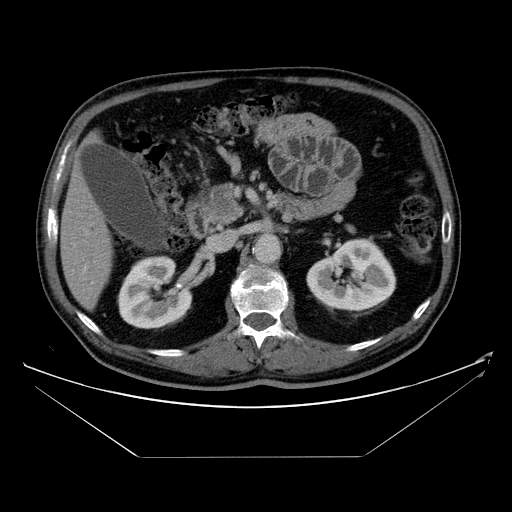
Picture 1: Axial slice of a contrast-enhanced CT, soft-tissue window (W 400, L 90).
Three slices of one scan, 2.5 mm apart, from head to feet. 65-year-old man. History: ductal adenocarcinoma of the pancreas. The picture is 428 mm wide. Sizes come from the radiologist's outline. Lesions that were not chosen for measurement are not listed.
A mass in the head of the pancreas is seen (35 mm in long axis, mean 70 HU).
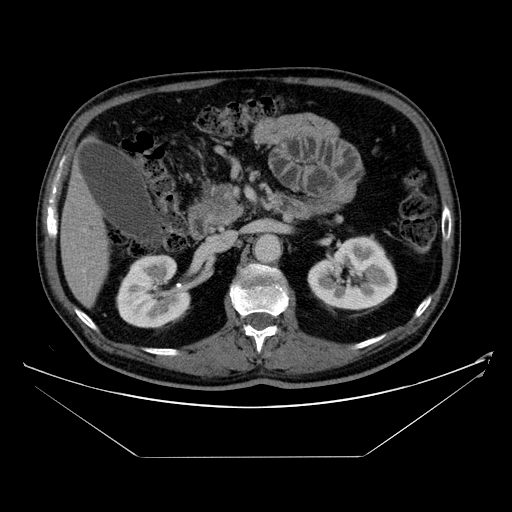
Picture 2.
The picture shows a mass in the head of the pancreas, 37 mm in long axis, mean 70 HU.
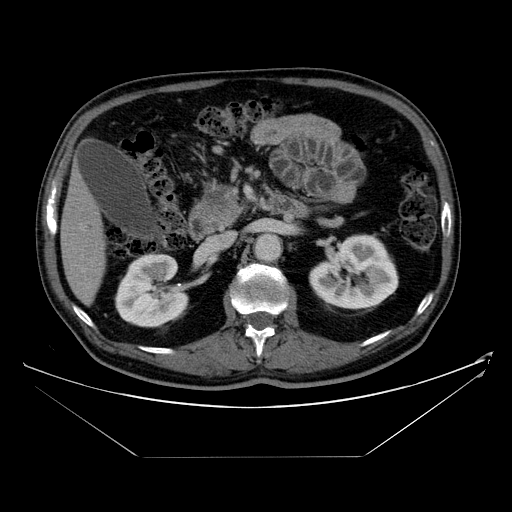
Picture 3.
The picture shows a mass in the head of the pancreas, 35 mm in long axis, mean 65 HU.